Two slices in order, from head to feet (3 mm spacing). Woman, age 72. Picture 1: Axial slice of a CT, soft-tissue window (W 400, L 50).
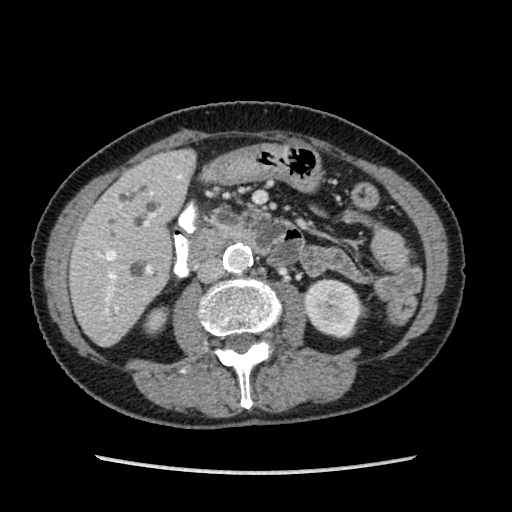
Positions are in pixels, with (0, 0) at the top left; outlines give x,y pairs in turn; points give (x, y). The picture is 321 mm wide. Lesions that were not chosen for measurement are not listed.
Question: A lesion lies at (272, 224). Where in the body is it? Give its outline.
Answer: Tumor in the pancreas, 2.7 × 2.0 cm, mean 25 HU; outline (251,215,262,218,273,218,285,224,286,229,285,233,279,237,275,245,269,248,261,249,256,248,255,244,255,237,252,232,249,228,244,225,244,221,245,217).
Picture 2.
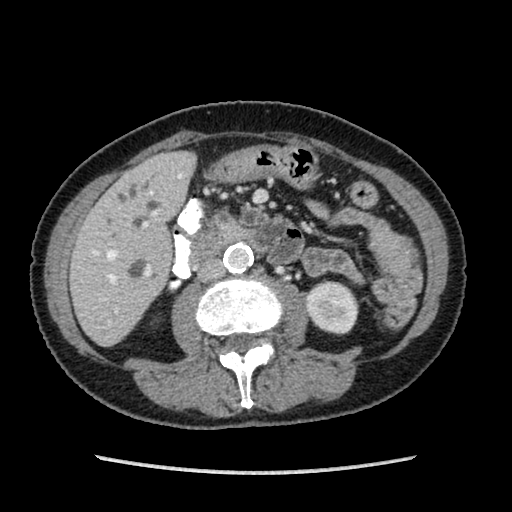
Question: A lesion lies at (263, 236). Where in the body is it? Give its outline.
Answer: Tumor in the pancreas, 2.7 × 1.8 cm, about 25 HU; outline (250,210,259,211,272,220,282,223,285,227,284,230,271,243,265,246,260,246,257,242,254,227,245,223,245,215).
Pathology of the tumor in the pancreas: pancreatic ductal adenocarcinoma.